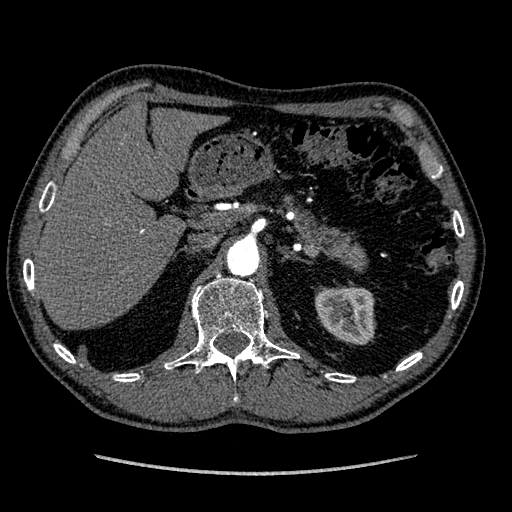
Picture 1: Axial slice of a CT, soft-tissue window (W 450, L 110).
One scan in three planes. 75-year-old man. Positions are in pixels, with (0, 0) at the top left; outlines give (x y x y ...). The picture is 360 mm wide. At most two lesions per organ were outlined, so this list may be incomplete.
The picture shows the region outlined for the tumor in the pancreas, 79 × 21 mm, about 45 HU; outline (292 195 316 218 357 241 368 258 367 270 357 272 303 239 296 229 294 211 284 208 283 196).
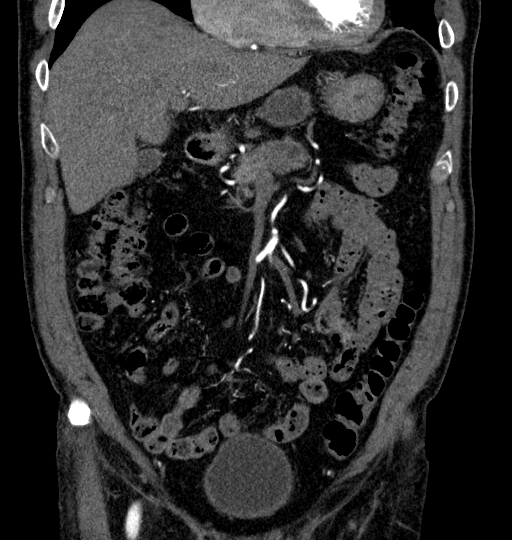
Picture 2: CT, coronal reformat, soft-tissue window (W 450, L 110).
The region outlined for the tumor in the pancreas is seen (38 × 23 mm, averaging 45 HU); outline (291 138 302 142 308 159 303 164 293 166 288 170 267 173 257 169 262 164 256 155 260 148 258 146 263 143).
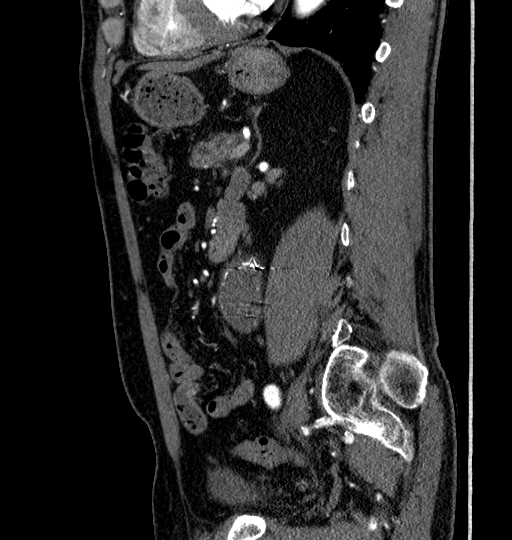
Picture 3: Sagittal reformat of a CT, soft-tissue window (W 450, L 110).
The region outlined for the tumor in the pancreas is seen (39 mm in long axis, about 50 HU); outline (214 132 237 132 236 139 234 140 238 143 225 151 230 157 207 164 191 163 190 158 193 154 191 152 197 146 195 143).
In three dimensions the region outlined for the tumor in the pancreas is 79 × 21 mm across and 40 mm from top to bottom, with a volume near 28 mL.